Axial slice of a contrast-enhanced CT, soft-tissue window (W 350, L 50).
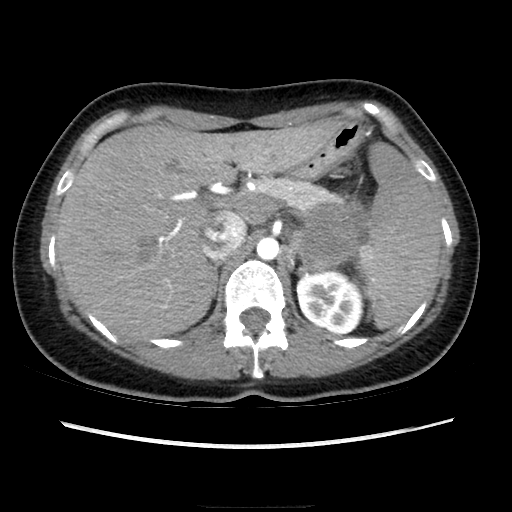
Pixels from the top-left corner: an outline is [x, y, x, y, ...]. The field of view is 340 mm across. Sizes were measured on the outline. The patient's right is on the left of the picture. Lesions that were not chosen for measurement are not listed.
The picture shows a tumor in the pancreas, 59 mm in long axis, about 65 HU; outline [353, 200, 360, 201, 368, 215, 366, 244, 355, 255, 337, 265, 316, 271, 305, 271, 300, 231, 308, 212, 315, 206, 325, 203, 347, 203].
Pathology of the tumor in the pancreas: ductal adenocarcinoma of the pancreas.